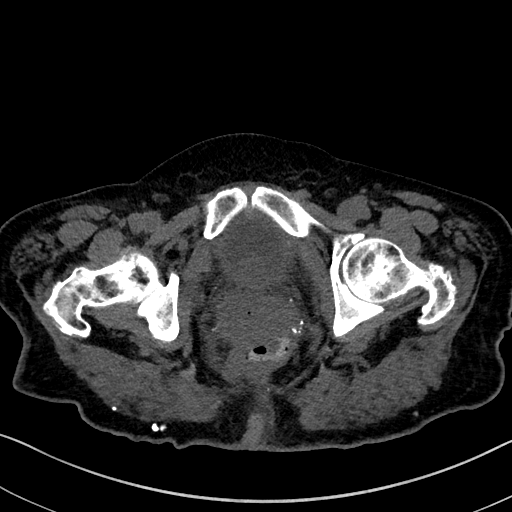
Picture 1: CT, axial slice, soft-tissue window (W 450, L 110).
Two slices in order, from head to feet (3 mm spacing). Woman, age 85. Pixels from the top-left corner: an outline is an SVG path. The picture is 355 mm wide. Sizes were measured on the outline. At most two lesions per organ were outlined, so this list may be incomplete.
The uterus (wall and tumor together) is seen (56 mm in long axis, about 35 HU); outline M236 293L253 300L282 299L293 307L295 321L287 330L244 328L226 335L218 329L215 314L220 301L226 294Z.
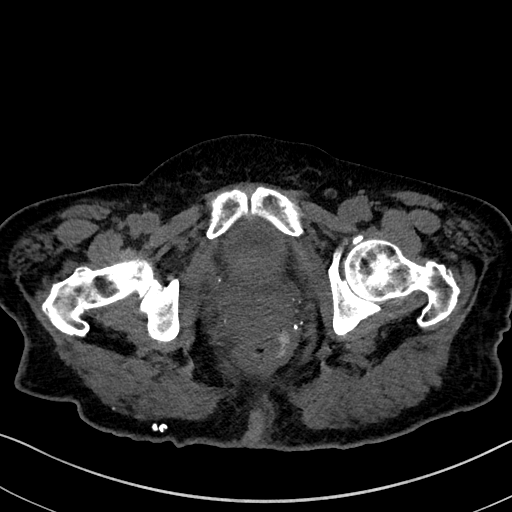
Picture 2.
Uterus (wall and tumor together): 55 × 26 mm, about 30 HU; outline M235 287L254 295L276 293L287 296L294 305L295 315L292 319L248 315L232 323H223L218 317L217 308L223 293Z.
Tissue diagnosis of the tumor in the uterus: endometrioid adenocarcinoma of the endometrium.